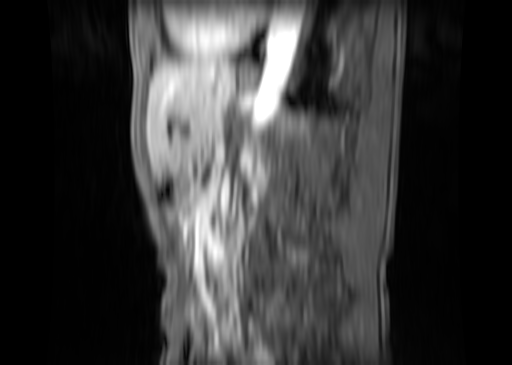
Sagittal reformat of a post-contrast fat-suppressed T1-weighted MRI.
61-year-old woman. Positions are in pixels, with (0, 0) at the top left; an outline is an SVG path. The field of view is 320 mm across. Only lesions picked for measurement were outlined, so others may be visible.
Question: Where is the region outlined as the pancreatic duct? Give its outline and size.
Answer: Outline M213 154L215 155L212 161L211 176L208 190L202 191L200 190L199 185L202 165L208 155Z, 24 × 8 mm.